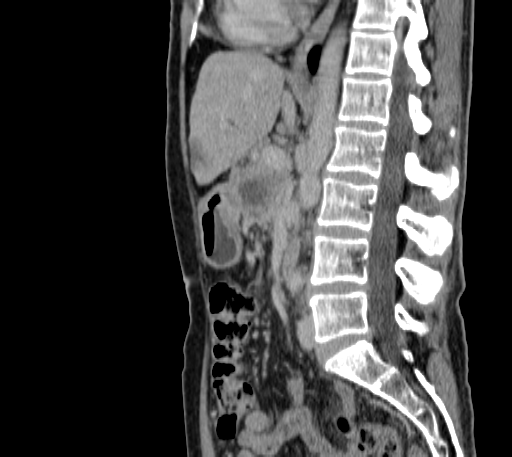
Sagittal reformat of a contrast-enhanced CT, soft-tissue window (W 360, L 60).
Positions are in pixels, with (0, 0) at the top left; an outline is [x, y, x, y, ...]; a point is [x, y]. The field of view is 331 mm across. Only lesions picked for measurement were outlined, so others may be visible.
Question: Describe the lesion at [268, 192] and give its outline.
Answer: Mass in the head of the pancreas, 30 × 24 mm, averaging 40 HU; outline [249, 174, 262, 174, 270, 176, 276, 181, 280, 191, 275, 195, 272, 205, 265, 210, 246, 210, 238, 205, 238, 202, 234, 196, 237, 189, 236, 181].
Pathology of the mass in the head of the pancreas: pancreatic ductal adenocarcinoma.